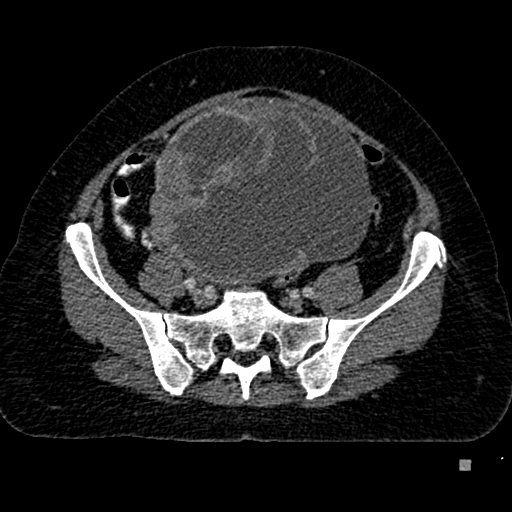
Picture 1: Axial slice of a contrast-enhanced CT (venous phase), soft-tissue window.
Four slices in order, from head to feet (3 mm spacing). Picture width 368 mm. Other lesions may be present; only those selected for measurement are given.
- Tumor-bearing uterus: 161 × 130 mm
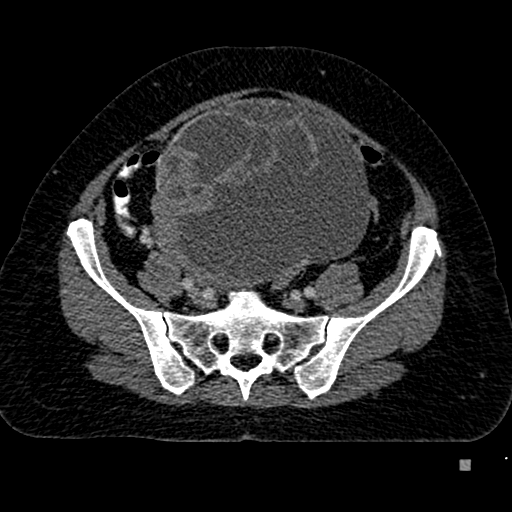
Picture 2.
- Tumor-bearing uterus: 159 × 143 mm
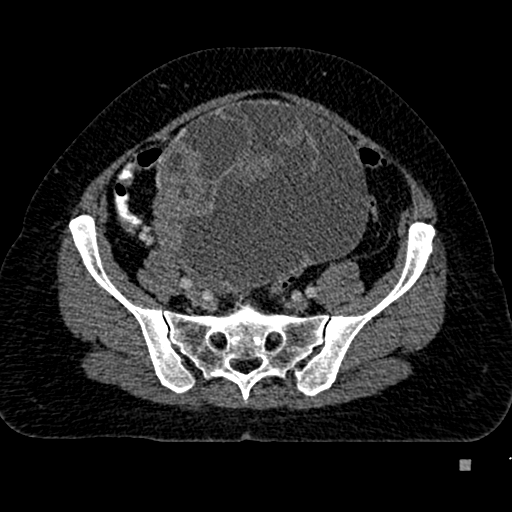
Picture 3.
- Tumor-bearing uterus: 157 × 144 mm
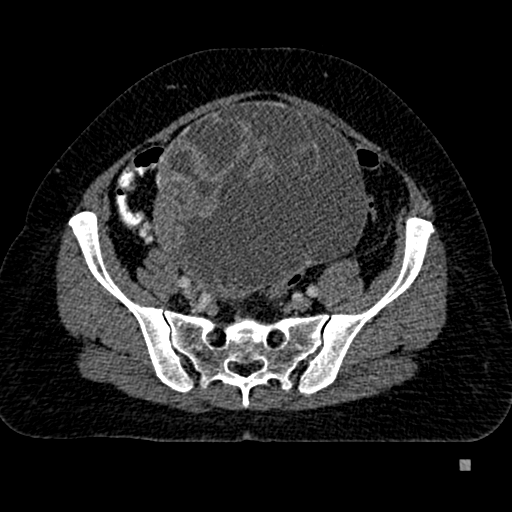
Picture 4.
- Tumor-bearing uterus: 156 × 132 mm
Tissue diagnosis of the tumor in the uterus: endometrioid endometrial carcinoma.